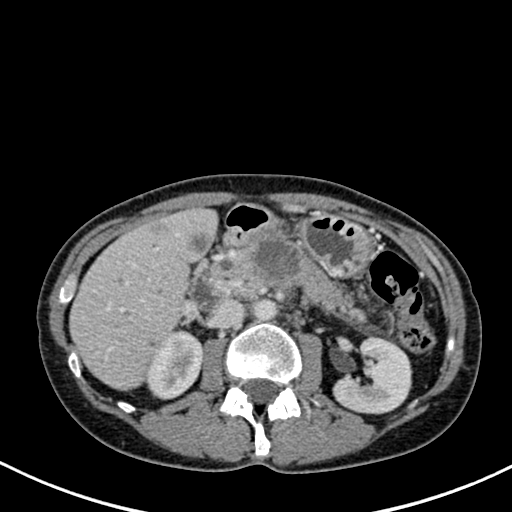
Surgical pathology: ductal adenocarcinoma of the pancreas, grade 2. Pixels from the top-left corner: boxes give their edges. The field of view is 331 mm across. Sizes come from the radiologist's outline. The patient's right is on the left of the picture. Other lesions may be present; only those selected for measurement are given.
FINDINGS: The picture shows a pancreatic head mass, 34 × 30 mm, mean 35 HU; box (left=252, top=238, right=302, bottom=284).
Contrast-enhanced CT, axial slice, soft-tissue window (W 350, L 50).